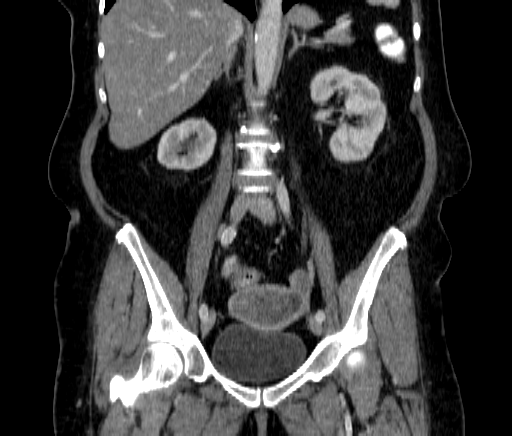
Contrast-enhanced CT, coronal reformat, soft-tissue window.
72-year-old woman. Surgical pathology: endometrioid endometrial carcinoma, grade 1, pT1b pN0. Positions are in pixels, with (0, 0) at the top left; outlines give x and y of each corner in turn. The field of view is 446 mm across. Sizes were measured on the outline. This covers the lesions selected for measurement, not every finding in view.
[{"finding": "tumor-bearing uterus", "details": "70 × 42 mm", "outline": "<outline>263 284 299 290 304 293 308 302 308 308 297 320 273 332 257 329 238 320 228 307 229 299 239 290</outline>"}]